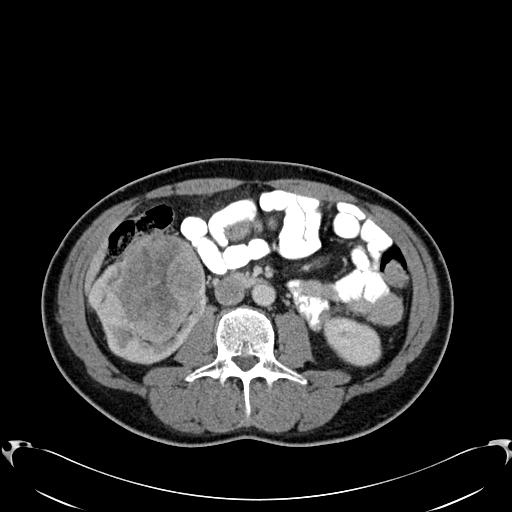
Picture 1: Axial slice of a CT, soft-tissue window (W 350, L 50). 395 mm wide.
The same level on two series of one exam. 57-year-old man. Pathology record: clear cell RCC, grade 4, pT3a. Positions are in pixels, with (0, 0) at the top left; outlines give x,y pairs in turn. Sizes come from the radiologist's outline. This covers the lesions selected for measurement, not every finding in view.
[{"finding": "outlined region in the right kidney", "outline": "(107,301,116,301,123,304,128,312,127,321,119,327,107,326,99,317,99,307)"}, {"finding": "tumor in the right kidney", "details": "83 × 75 mm, about 60 HU", "outline": "(151,234,174,237,187,243,201,267,204,298,198,318,186,333,165,340,149,340,139,337,132,327,127,306,110,298,105,290,105,280,108,272,125,254,131,242,138,237)"}]
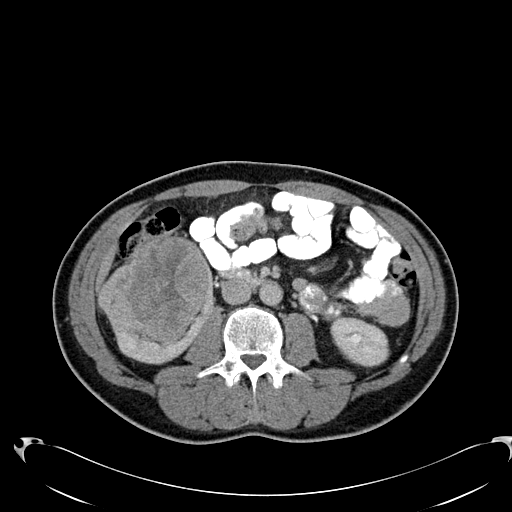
Picture 2: Delayed-phase CT, axial slice, soft-tissue window (W 350, L 50), mean of 3 thin slices. 402 mm wide.
[{"finding": "edge of the outlined region in the right kidney", "outline": "(116,316,124,321,126,326,125,329,121,331,114,329,112,325,112,319)"}, {"finding": "tumor in the right kidney", "details": "84 × 70 mm, averaging 60 HU", "outline": "(173,236,190,241,200,250,208,267,210,279,204,302,185,331,175,339,163,342,127,325,115,312,114,297,136,251,156,238)"}]
Mean attenuation of the tumor in the right kidney: 60 HU on picture 1 and 60 HU on picture 2 (delayed phase).